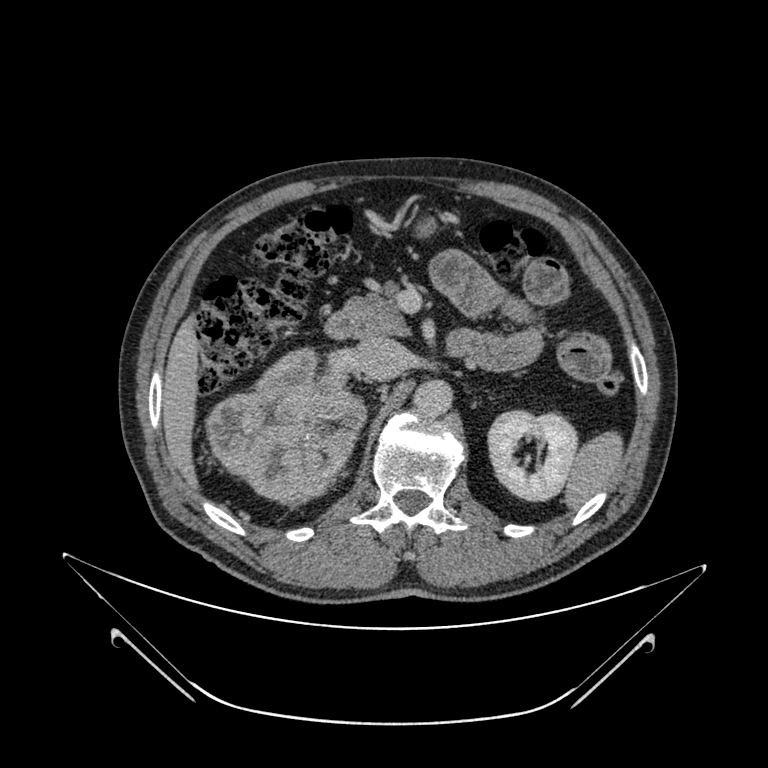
Picture 1: Venous-phase CT, axial slice, soft-tissue window (W 400, L 50).
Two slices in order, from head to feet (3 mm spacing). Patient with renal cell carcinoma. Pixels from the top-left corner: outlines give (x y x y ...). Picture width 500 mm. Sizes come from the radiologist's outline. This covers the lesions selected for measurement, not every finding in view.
[{"finding": "outlined region in the right kidney", "details": "11.2 cm in long axis, mean 70 HU", "outline": "(311 350 316 358 318 372 324 373 327 356 331 351 349 351 354 353 356 361 347 378 346 386 363 400 368 417 329 491 307 502 280 503 231 474 214 455 208 440 206 421 216 404 248 392 269 366 294 351)"}]
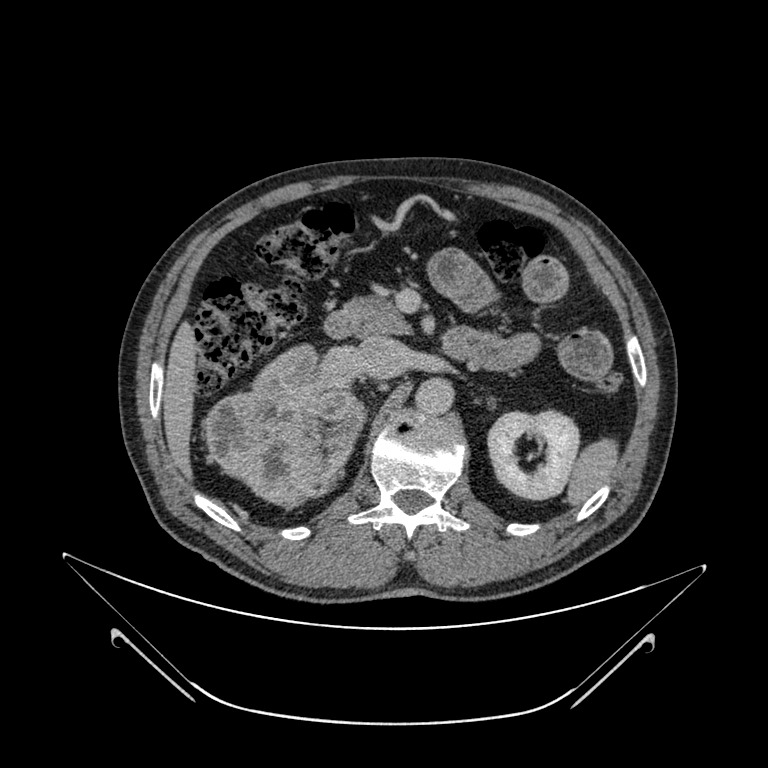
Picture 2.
[{"finding": "outlined region in the right kidney", "details": "11.8 × 8.7 cm, mean 70 HU", "outline": "(300 343 311 344 321 361 334 347 355 348 360 351 362 362 352 380 352 389 365 403 367 417 345 472 335 487 299 507 287 510 257 494 216 461 207 434 207 418 217 402 247 392 268 365 292 346)"}]